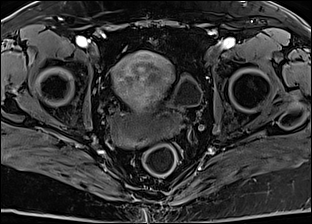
Picture 1: Axial slice of a post-contrast fat-suppressed T1-weighted MRI.
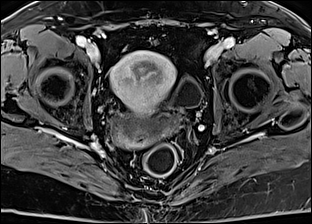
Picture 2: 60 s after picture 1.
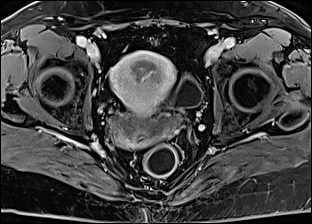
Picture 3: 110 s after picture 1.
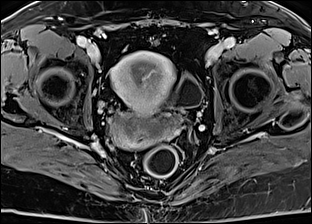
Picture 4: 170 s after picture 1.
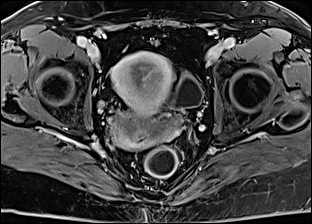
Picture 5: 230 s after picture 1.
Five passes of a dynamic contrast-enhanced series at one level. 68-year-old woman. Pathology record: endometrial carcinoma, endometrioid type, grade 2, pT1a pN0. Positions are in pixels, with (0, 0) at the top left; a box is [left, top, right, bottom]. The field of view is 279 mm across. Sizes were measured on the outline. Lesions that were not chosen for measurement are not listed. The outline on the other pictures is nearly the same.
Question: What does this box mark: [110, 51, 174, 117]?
Answer: Uterus with the tumor inside it, 60 mm in long axis.
Compared with picture 1, the uterus with the tumor inside it has a signal of 1.5× on picture 2, 1.5× on picture 3, 1.4× on picture 4 and 1.4× on picture 5.